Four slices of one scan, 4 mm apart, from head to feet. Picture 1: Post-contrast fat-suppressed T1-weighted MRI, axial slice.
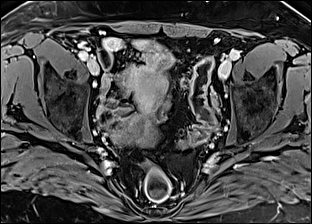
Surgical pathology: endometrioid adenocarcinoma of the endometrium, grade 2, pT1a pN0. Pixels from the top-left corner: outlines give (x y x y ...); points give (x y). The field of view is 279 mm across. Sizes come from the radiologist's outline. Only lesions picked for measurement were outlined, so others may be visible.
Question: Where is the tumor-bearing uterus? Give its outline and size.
Answer: Outline (143 66 160 75 162 81 162 92 154 115 159 139 156 145 149 147 129 144 123 135 125 125 137 114 131 77 136 68), 73 × 33 mm.
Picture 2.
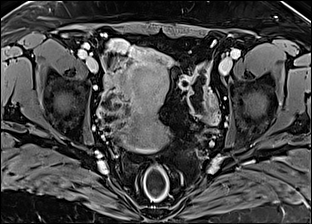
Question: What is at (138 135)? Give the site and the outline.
Answer: Tumor-bearing uterus, 82 × 41 mm; outline (153 62 164 67 168 77 165 94 156 115 166 129 167 136 165 144 157 150 135 152 125 147 122 142 123 131 133 116 133 108 122 82 130 66).
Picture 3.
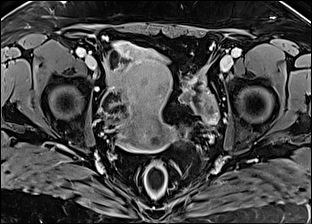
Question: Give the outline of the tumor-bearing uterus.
Answer: Outline (144 59 156 60 166 66 172 80 171 90 161 112 163 121 172 130 172 139 167 145 153 150 130 147 122 139 122 132 132 116 133 109 123 92 121 77 129 64), 82 × 46 mm.
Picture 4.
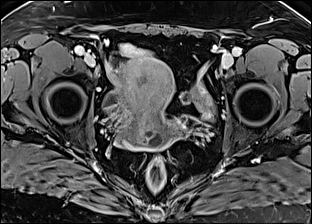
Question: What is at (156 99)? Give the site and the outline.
Answer: Tumor-bearing uterus, 81 mm in long axis; outline (142 59 162 62 170 68 173 78 172 94 164 110 171 135 164 146 157 148 133 146 123 138 132 110 122 91 122 74 125 66).